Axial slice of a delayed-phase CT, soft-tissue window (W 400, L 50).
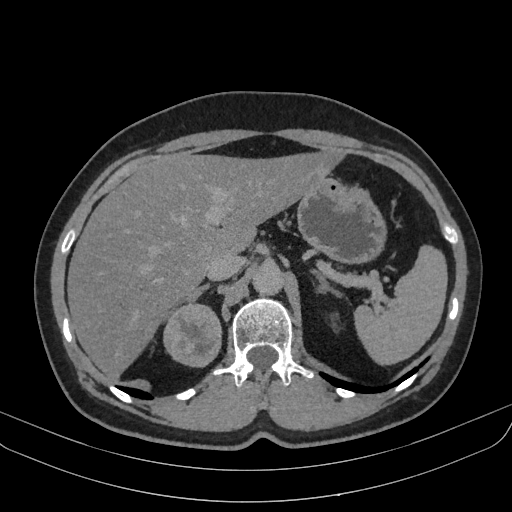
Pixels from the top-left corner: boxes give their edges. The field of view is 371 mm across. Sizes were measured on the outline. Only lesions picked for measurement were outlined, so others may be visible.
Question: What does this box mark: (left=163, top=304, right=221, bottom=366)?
Answer: Tumor in the right kidney, 46 mm in long axis, about 55 HU.
Tissue diagnosis of the tumor in the right kidney: clear cell renal cell carcinoma.